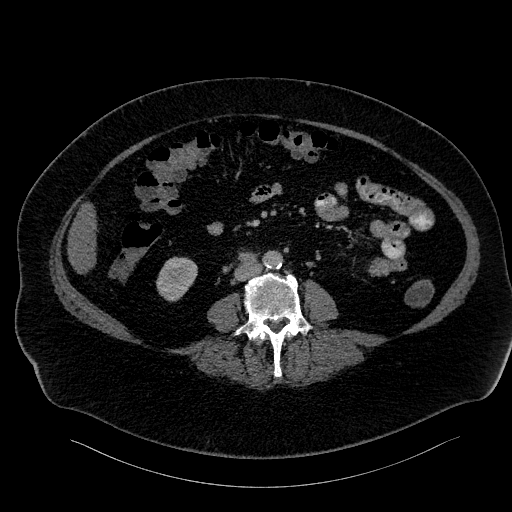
Picture 1: Axial slice of a CT, soft-tissue window (W 400, L 90).
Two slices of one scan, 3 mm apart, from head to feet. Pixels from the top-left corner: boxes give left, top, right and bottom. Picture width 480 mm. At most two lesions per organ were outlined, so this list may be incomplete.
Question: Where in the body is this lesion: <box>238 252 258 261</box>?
Answer: Retroperitoneal lymph node, 0.9 cm in short axis.
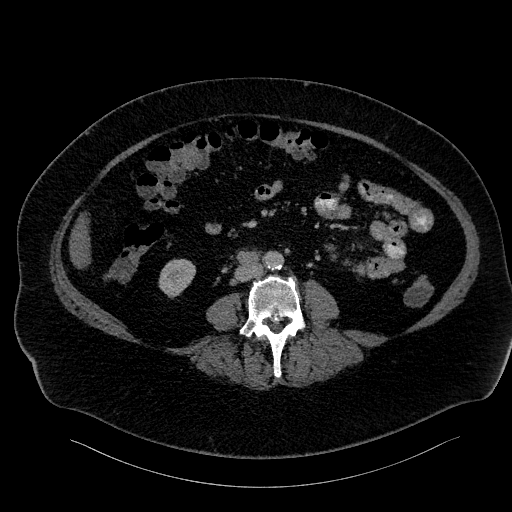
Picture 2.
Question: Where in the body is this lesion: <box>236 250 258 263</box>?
Answer: Retroperitoneal lymph node, 2.1 × 1.3 cm.